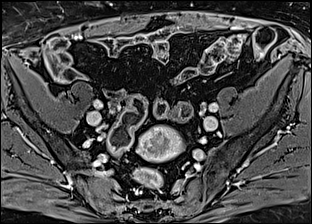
Picture 1: Axial slice of a post-contrast fat-suppressed T1-weighted MRI.
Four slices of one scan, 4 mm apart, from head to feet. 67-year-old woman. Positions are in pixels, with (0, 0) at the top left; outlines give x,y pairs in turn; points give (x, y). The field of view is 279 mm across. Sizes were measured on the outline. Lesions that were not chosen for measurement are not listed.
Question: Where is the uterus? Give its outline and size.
Answer: Outline (157,124,167,125,176,129,182,136,185,147,183,152,170,160,152,162,144,160,136,149,139,136), 45 mm in long axis.
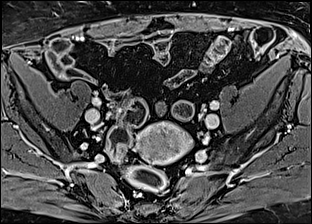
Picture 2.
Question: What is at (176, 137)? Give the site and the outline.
Answer: Uterus (wall and tumor together), 53 × 40 mm; outline (167,121,187,131,194,145,185,155,171,163,162,165,149,163,137,151,136,136,149,125).
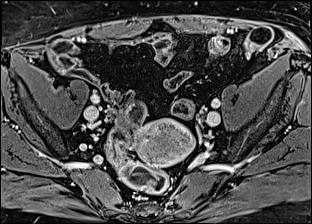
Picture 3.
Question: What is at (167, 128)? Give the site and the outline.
Answer: Uterus (wall and tumor together), 56 × 45 mm; outline (162,118,172,119,191,131,195,139,194,146,184,158,171,165,151,166,138,155,133,142,134,133,152,121).
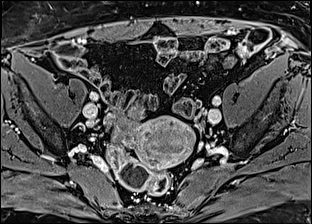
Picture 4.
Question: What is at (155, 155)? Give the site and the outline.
Answer: Uterus (wall and tumor together), 60 × 50 mm; outline (165,115,172,116,189,125,193,131,195,140,192,151,188,158,171,167,159,170,148,168,140,162,129,136,130,130,147,120).
Tissue diagnosis of the tumor in the uterus: endometrioid endometrial carcinoma.